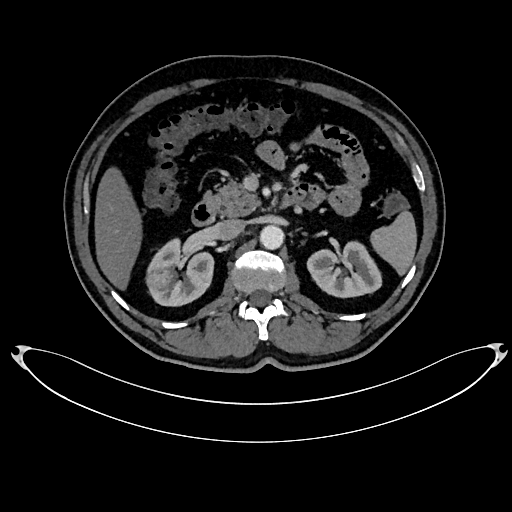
Picture 1: Arterial-phase CT, axial slice, soft-tissue window (W 400, L 90). 463 mm wide.
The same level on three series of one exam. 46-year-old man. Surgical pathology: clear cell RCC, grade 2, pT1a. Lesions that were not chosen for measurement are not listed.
The picture shows a right renal mass, 23 × 18 mm, about 105 HU.
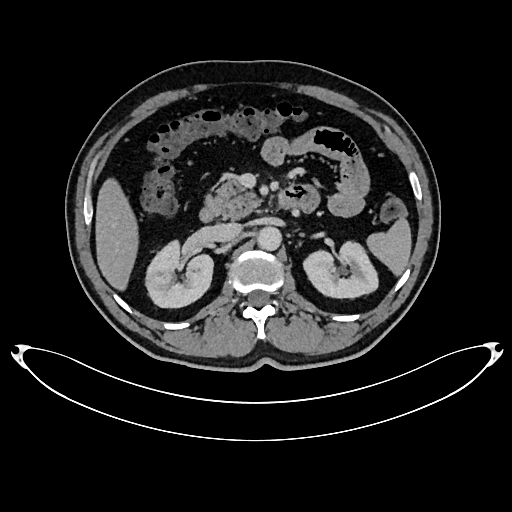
Picture 2: Venous-phase CT, axial slice, soft-tissue window (W 350, L 50). 467 mm wide.
A right renal mass is seen (29 mm in long axis, about 95 HU).
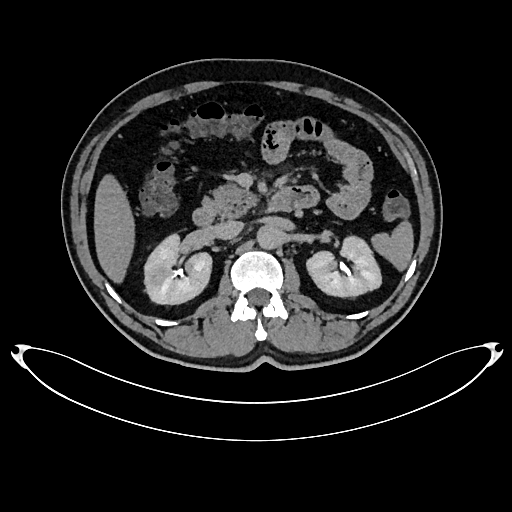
Picture 3: Axial slice of a contrast-enhanced CT (delayed phase), soft-tissue window (W 350, L 50). 467 mm wide.
Right renal mass: 21 × 15 mm, about 90 HU.
Mean attenuation of the right renal mass: 105 HU on picture 1 (arterial phase), 95 HU on picture 2 (venous phase) and 90 HU on picture 3 (delayed phase).